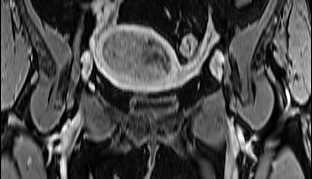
TECHNIQUE: Post-contrast fat-suppressed T1-weighted MRI, coronal reformat.
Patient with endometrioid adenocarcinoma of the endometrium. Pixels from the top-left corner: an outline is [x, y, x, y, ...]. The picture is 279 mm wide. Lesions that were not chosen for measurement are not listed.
FINDINGS: The tumor-bearing uterus is seen (80 mm in long axis); outline [122, 22, 150, 27, 170, 44, 176, 54, 179, 72, 174, 84, 161, 93, 122, 91, 97, 66, 92, 52, 98, 38, 110, 27, 117, 27].